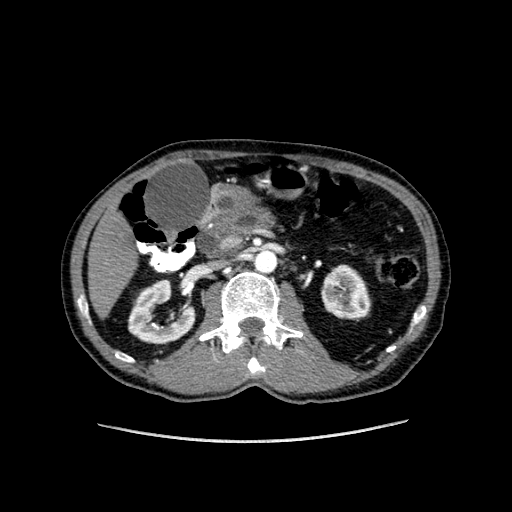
Axial slice of a contrast-enhanced CT (arterial phase), soft-tissue window (W 350, L 50).
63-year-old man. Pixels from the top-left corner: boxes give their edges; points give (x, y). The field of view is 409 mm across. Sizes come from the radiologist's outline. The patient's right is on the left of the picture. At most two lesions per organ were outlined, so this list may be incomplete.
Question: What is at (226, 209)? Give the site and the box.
Answer: Tumor in the pancreas, 3.1 cm in long axis; box (left=215, top=191, right=253, bottom=225).